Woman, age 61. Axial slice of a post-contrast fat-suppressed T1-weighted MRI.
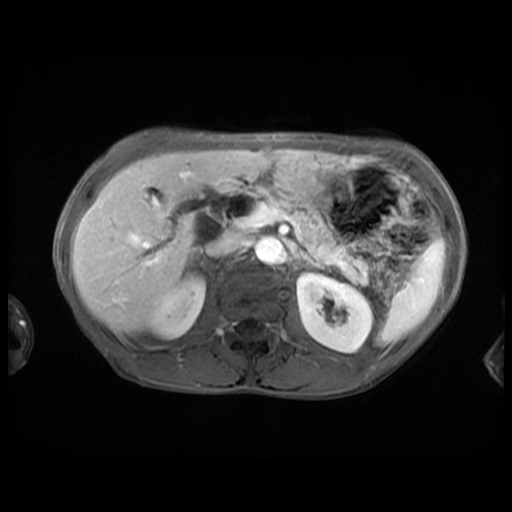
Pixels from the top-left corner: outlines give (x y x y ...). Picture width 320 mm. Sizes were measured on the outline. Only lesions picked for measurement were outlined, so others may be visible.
Outlined region along the pancreatic duct: 28 × 8 mm; outline (296 206 307 206 312 209 325 231 325 235 322 236 317 233 305 215 299 212 289 215 288 210).